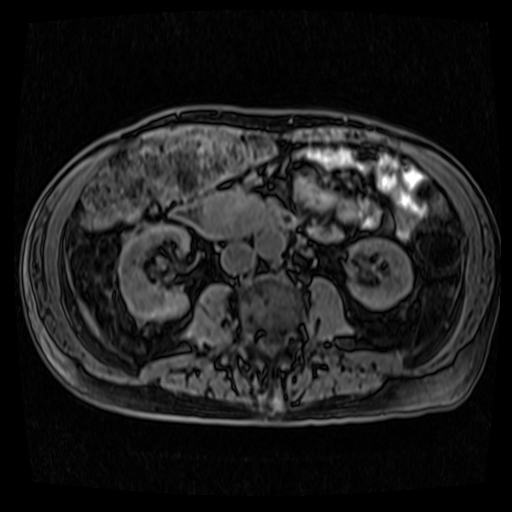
Picture 1: Fat-suppressed T1-weighted MRI, axial slice.
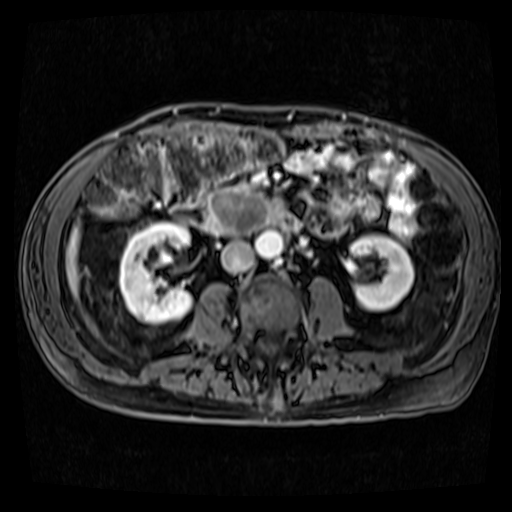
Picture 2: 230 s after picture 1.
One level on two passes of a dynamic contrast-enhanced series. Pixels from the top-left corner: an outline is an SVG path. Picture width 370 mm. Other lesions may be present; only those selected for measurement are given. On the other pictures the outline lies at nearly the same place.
- Tumor in the pancreas: 4.8 × 3.5 cm; outline M225 188L249 189L268 200L271 206V217L262 229L246 235H225L217 231L213 223L208 205L209 197L213 191Z
Signal of the tumor in the pancreas, relative to picture 1: 1.3× on picture 2.